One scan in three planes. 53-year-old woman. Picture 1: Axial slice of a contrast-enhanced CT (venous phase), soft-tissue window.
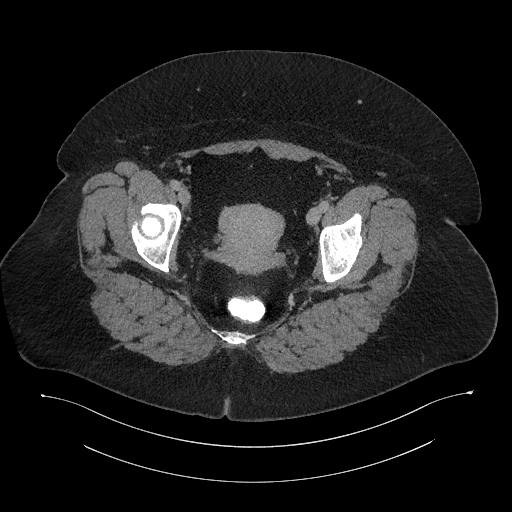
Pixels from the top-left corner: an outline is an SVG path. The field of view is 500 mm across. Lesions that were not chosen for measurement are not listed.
Uterus (wall and tumor together): 7.2 cm in long axis; outline M235 204H260L275 211L284 222V229L270 262L255 274L238 272L228 266L223 258L224 236L218 227L219 219L224 208Z.
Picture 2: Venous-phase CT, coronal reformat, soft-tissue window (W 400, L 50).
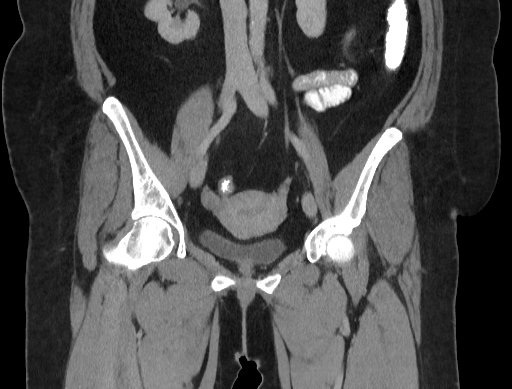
The uterus (wall and tumor together) is seen (7.1 × 4.9 cm); outline M248 189L267 192L283 200L287 206L284 213L287 216L274 230L248 239L234 236L216 214L233 195Z.
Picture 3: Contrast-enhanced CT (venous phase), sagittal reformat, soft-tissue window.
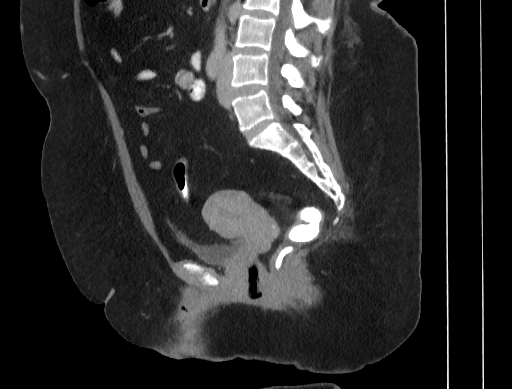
The uterus (wall and tumor together) is seen (8.0 cm in long axis); outline M223 189H233L249 194L268 212L269 216L274 218L279 233L272 240L270 248L265 251H244L243 249L247 245L244 238L226 239L209 228L201 212L210 195Z.
Over the whole scan the uterus (wall and tumor together) measures 7.5 × 6.9 × 6.2 cm (long axis, short axis, height), about 130 mL.
Tissue diagnosis of the tumor in the uterus: endometrioid endometrial carcinoma.